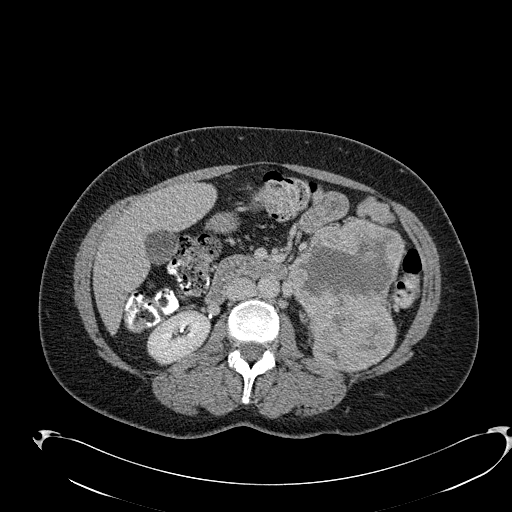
Picture 1: CT, axial slice, soft-tissue window.
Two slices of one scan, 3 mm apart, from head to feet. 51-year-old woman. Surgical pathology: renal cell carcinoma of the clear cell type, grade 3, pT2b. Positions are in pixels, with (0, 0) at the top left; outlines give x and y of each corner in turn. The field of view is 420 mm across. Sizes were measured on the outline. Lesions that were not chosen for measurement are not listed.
Left renal mass: 12.4 × 9.0 cm; <outline>351 218 391 229 404 243 397 272 387 291 395 342 382 358 356 368 344 364 321 342 312 316 296 300 290 282 292 265 321 228 339 226</outline>.
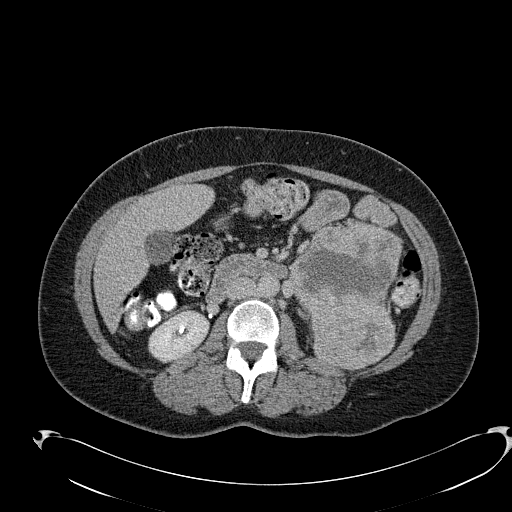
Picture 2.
A left renal mass is seen (11.9 × 8.8 cm); <outline>355 221 390 231 401 242 396 272 384 297 393 325 393 345 380 359 359 366 346 364 323 341 312 315 296 297 291 282 293 264 318 230</outline>.